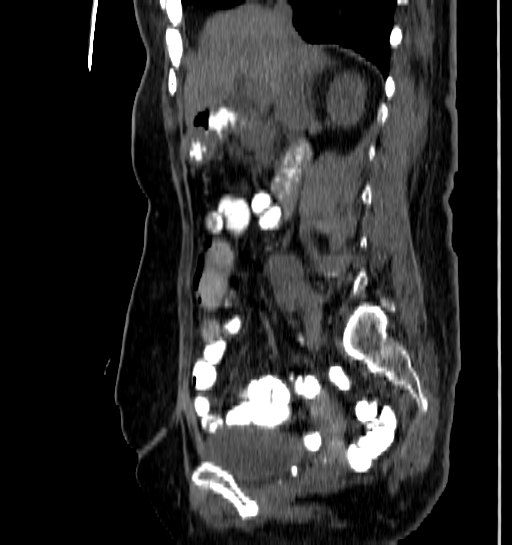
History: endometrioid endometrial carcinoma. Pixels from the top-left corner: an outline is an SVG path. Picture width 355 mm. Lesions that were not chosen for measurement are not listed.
- Right retroperitoneal lymph node: 2.2 cm in short axis; outline M287 251L300 260L303 269V279L308 283L305 297H298L296 294L284 292L285 286L278 284L272 273L263 266L275 252Z
- Tumor-bearing uterus: 6.5 × 2.6 cm; outline M319 394H326L338 402L344 411L346 426L342 437L343 453L338 461L342 473L320 483H300L299 481L320 456L326 439L313 422L310 413L313 399Z
CT, sagittal reformat, soft-tissue window.